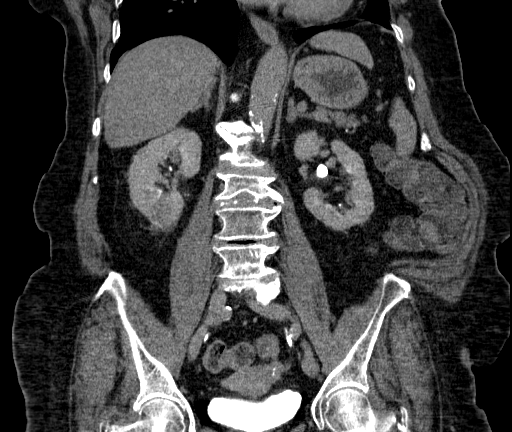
Coronal reformat of a contrast-enhanced CT (delayed phase), soft-tissue window (W 400, L 90).
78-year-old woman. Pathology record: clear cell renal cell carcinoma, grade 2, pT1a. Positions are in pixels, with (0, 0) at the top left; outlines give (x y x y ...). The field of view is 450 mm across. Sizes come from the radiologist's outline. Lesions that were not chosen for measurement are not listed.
A right renal mass is seen (27 mm in long axis, averaging 80 HU); outline (159 198 166 199 172 203 171 207 174 211 174 217 169 226 166 227 155 226 146 212 147 207 151 202).